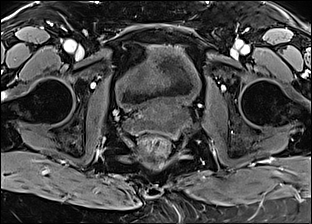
Post-contrast fat-suppressed T1-weighted MRI, axial slice.
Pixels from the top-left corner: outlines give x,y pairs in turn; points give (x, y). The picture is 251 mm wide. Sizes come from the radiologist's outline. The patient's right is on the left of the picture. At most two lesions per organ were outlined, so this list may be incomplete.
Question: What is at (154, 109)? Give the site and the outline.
Answer: Edge of the uterus, 23 mm in long axis; outline (165,103,171,106,172,115,170,120,165,123,157,123,150,121,145,115,146,107,153,104).